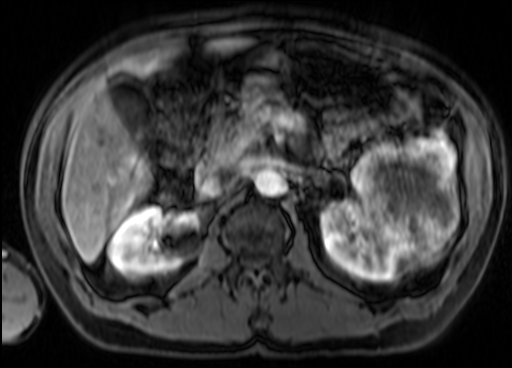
Picture 1: Post-contrast fat-suppressed T1-weighted MRI, axial slice.
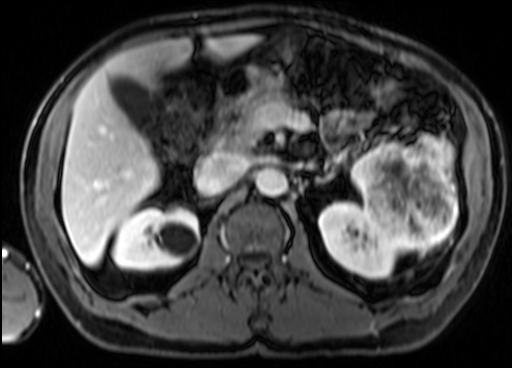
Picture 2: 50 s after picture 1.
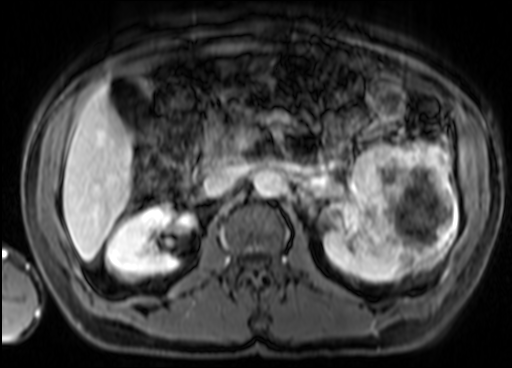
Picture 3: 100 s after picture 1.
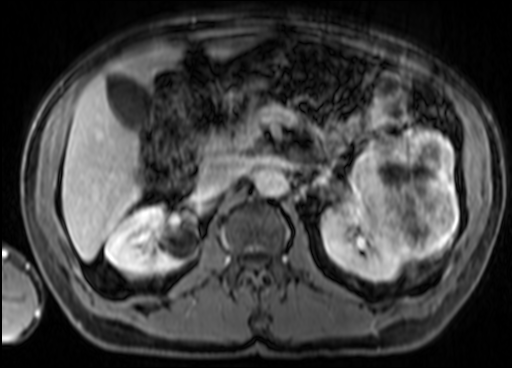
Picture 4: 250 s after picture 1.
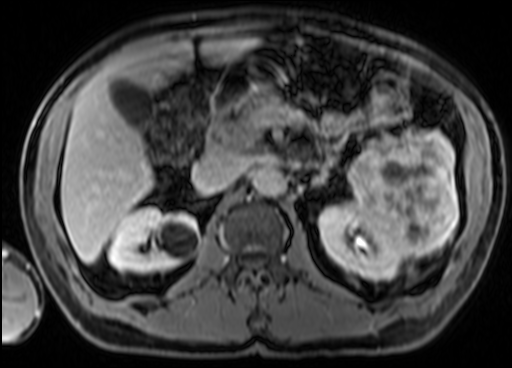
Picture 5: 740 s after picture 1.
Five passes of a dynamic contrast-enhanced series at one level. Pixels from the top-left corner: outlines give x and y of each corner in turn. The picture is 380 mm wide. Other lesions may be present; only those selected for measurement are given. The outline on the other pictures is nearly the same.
- Mass in the left kidney: 93 mm in long axis; <outline>405 134 433 136 445 142 456 186 455 221 445 240 433 248 417 253 395 253 375 237 360 214 351 186 352 164 360 149 378 138</outline>
The mass in the left kidney proved to be clear cell RCC.